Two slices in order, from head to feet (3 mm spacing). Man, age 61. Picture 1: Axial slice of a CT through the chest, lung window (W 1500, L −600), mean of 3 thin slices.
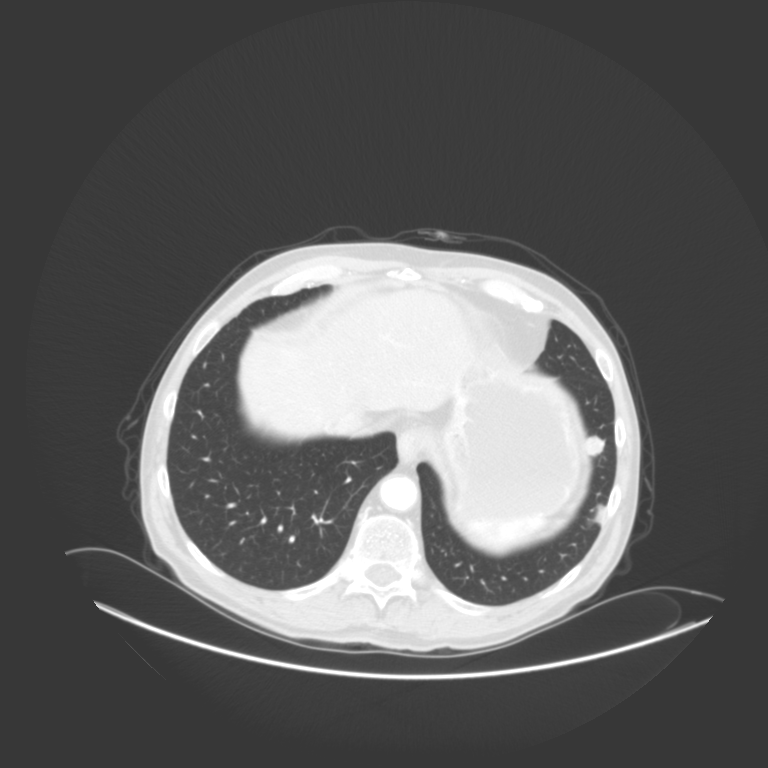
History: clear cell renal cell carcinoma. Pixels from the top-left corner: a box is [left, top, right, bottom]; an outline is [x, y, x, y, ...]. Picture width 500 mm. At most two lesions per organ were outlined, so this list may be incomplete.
The picture shows a left pulmonary lesion (no. 1), 14 × 13 mm; outline [591, 436, 596, 436, 604, 442, 602, 452, 597, 455, 590, 455, 584, 449, 584, 443]. Left pulmonary lesion (no. 2): 13 × 8 mm; outline [600, 505, 606, 507, 607, 510, 606, 519, 602, 524, 595, 520, 597, 509].
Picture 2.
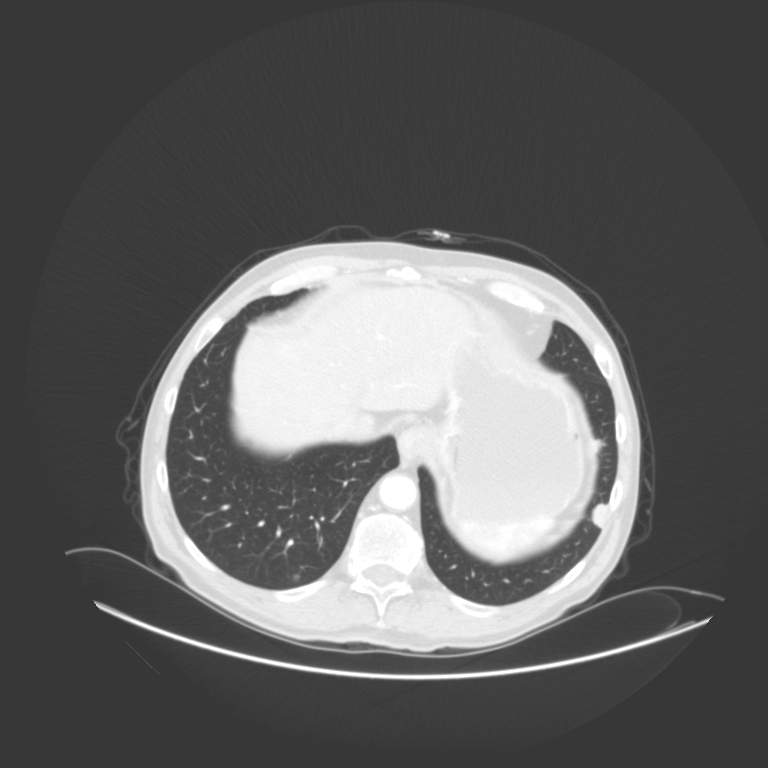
The picture shows the edge of the left pulmonary lesion (no. 1), 9 × 7 mm; box [594, 440, 606, 450]. The picture shows a left pulmonary lesion (no. 2), 16 × 10 mm; outline [600, 504, 607, 505, 609, 508, 609, 513, 602, 527, 593, 523, 592, 519, 592, 513, 595, 507].